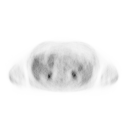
PET, axial slice, inverted gray scale from SUV 0 to 5.
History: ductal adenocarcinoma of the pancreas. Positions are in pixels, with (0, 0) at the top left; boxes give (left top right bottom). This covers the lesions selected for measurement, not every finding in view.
A region outlined for the mass in the tail of the pancreas is seen (mean SUV about 2.0); box (78 64 82 71).